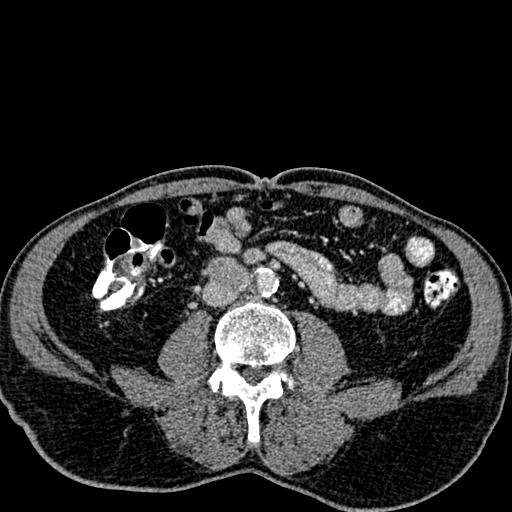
Picture 1: Axial slice of a venous-phase CT, soft-tissue window (W 360, L 60).
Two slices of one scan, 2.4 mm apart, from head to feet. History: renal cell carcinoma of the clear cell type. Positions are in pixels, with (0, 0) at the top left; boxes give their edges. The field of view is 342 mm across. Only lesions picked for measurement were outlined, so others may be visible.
[{"finding": "para-aortic lymph node", "details": "1.8 cm in short axis, about 85 HU", "box": "(left=207, top=256, right=248, bottom=290)"}]
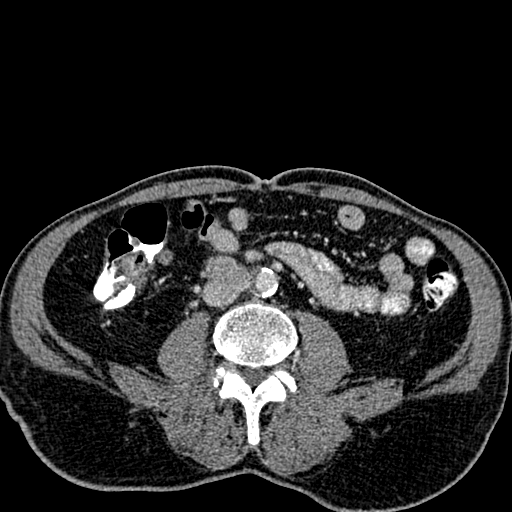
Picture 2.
[{"finding": "para-aortic lymph node", "details": "3.2 × 1.9 cm, about 80 HU", "box": "(left=205, top=256, right=248, bottom=289)"}]